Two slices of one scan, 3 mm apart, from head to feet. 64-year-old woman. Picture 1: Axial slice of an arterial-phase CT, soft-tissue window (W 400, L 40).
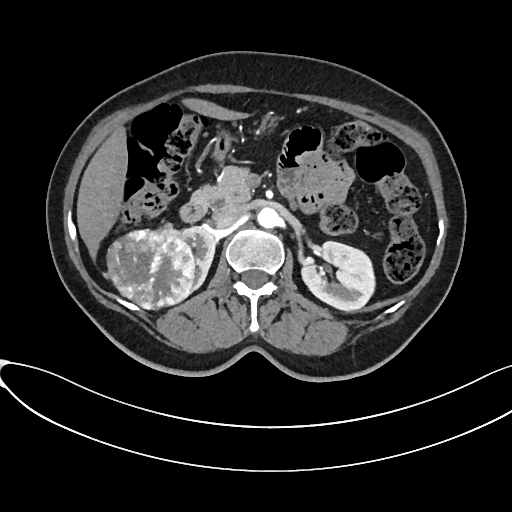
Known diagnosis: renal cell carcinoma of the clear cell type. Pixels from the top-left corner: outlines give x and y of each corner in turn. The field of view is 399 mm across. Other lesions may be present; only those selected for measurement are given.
The picture shows a tumor in the right kidney, 7.1 × 6.0 cm, mean 95 HU; <outline>138 230 177 237 185 241 191 250 194 261 194 279 187 295 174 303 153 308 142 307 123 295 113 282 108 269 108 253 114 242 125 234</outline>.
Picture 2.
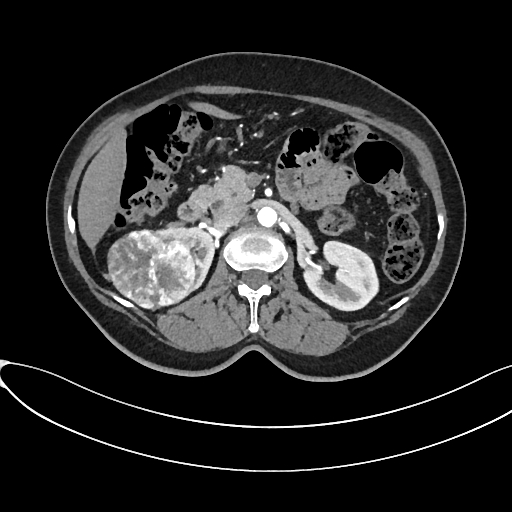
The picture shows a tumor in the right kidney, 7.1 × 5.4 cm, mean 105 HU; <outline>147 230 154 233 167 249 189 252 195 264 195 276 189 293 176 302 157 307 141 305 123 294 111 277 108 254 115 241 126 234</outline>.